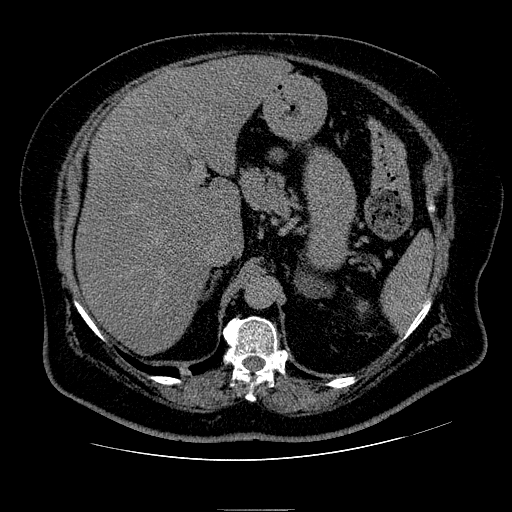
Picture 1: Delayed-phase CT, axial slice, soft-tissue window (W 300, L 70).
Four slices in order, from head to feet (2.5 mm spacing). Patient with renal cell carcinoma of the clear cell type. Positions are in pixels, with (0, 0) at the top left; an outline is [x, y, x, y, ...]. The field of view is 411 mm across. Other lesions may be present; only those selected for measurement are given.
- Left adrenal mass: 39 × 21 mm, mean 5 HU; outline [297, 263, 300, 263, 304, 264, 308, 270, 316, 275, 327, 277, 331, 279, 336, 287, 335, 295, 320, 298, 312, 298, 301, 294, 294, 284, 294, 272]
- Outer part of the left renal mass: 17 × 13 mm; outline [360, 298, 368, 301, 370, 307, 369, 314, 363, 318, 357, 316, 355, 309, 355, 302]
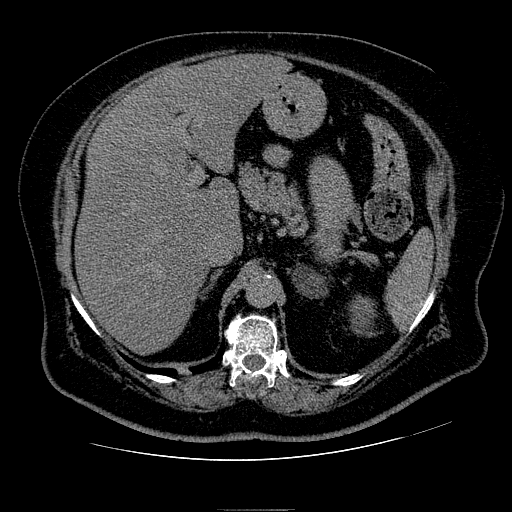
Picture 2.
- Left adrenal mass: 38 × 23 mm, about 10 HU; outline [296, 263, 302, 263, 324, 275, 330, 284, 331, 289, 329, 295, 320, 298, 312, 298, 299, 292, 295, 288, 291, 277, 291, 271, 293, 265]
- Outer part of the left renal mass: 37 mm in long axis; outline [358, 294, 363, 294, 373, 298, 376, 303, 378, 310, 375, 319, 376, 329, 371, 338, 363, 338, 358, 336, 350, 328, 350, 320, 347, 313, 347, 305, 349, 300]
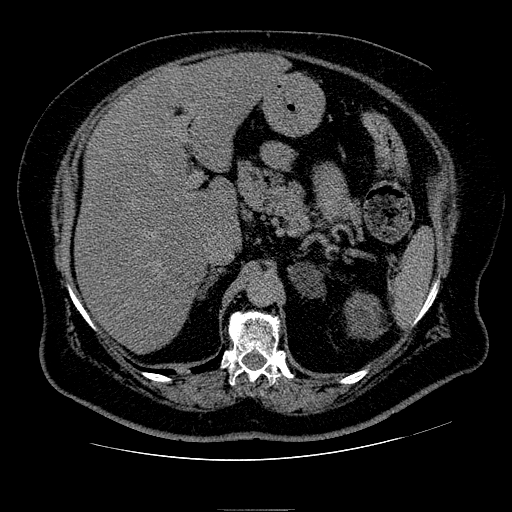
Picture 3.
- Left adrenal mass: 36 × 25 mm, about 10 HU; outline [308, 261, 317, 266, 324, 275, 325, 295, 321, 298, 312, 299, 299, 293, 289, 278, 289, 268, 297, 262]
- Left renal mass: 41 mm in long axis, mean 20 HU; outline [355, 292, 368, 292, 376, 296, 381, 304, 385, 317, 385, 326, 382, 333, 376, 338, 352, 338, 346, 335, 344, 308, 348, 298]
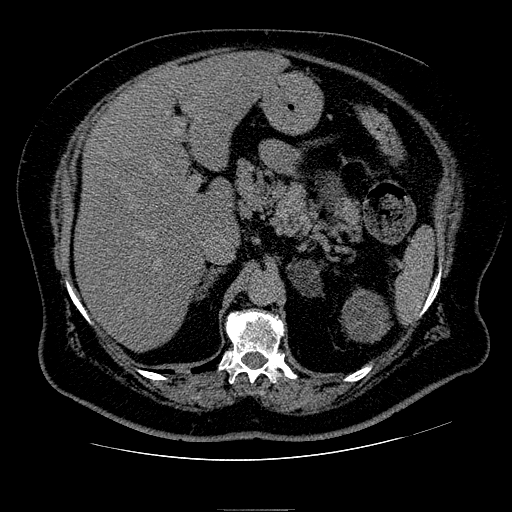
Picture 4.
- Left adrenal mass: 36 × 25 mm, averaging 0 HU; outline [295, 261, 306, 261, 316, 265, 320, 273, 323, 286, 323, 293, 320, 297, 308, 297, 296, 290, 289, 281, 286, 272, 287, 267, 290, 263]
- Left renal mass: 44 × 39 mm, about 25 HU; outline [361, 289, 370, 290, 381, 297, 389, 315, 388, 330, 381, 339, 372, 342, 357, 342, 350, 339, 341, 325, 341, 312, 349, 294]